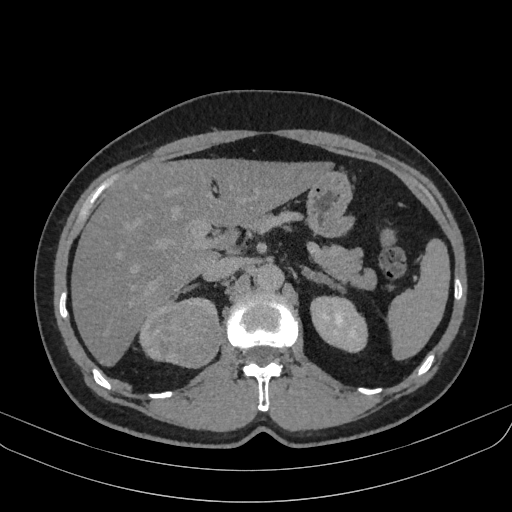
Contrast-enhanced CT (delayed phase), axial slice, soft-tissue window (W 400, L 50).
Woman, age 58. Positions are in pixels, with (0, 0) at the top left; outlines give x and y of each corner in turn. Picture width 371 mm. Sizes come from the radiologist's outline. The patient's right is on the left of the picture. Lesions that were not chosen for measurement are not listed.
Selected for measurement: The picture shows a tumor in the right kidney, 4.7 cm in long axis; <outline>184 305 210 307 216 313 219 323 219 342 214 356 206 364 196 367 188 367 177 363 168 352 162 337 162 324 166 315 176 307</outline>.
The tumor in the right kidney proved to be clear cell renal cell carcinoma.